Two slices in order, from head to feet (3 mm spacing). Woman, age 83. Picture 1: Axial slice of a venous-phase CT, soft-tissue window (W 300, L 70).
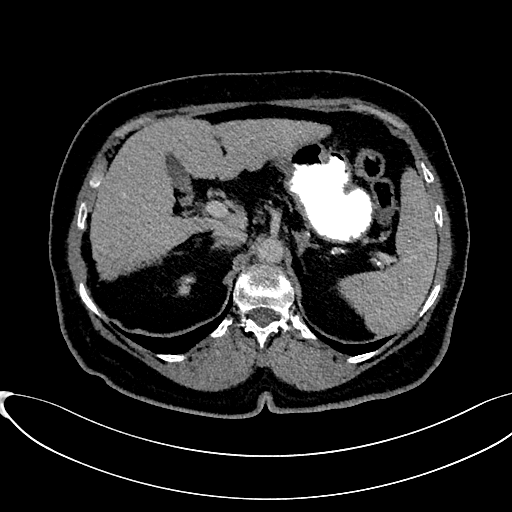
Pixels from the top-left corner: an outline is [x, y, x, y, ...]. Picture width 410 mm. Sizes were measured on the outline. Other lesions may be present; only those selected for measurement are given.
FINDINGS: The picture shows a perihepatic lymph node, 7 mm in short axis; outline [230, 200, 234, 205, 242, 206, 244, 212, 239, 213, 234, 211, 223, 201].
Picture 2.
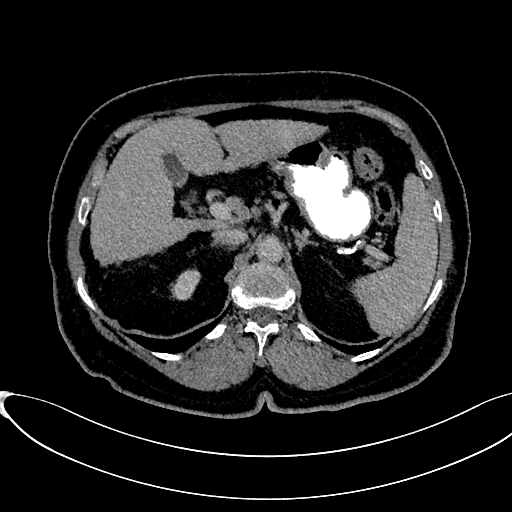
FINDINGS: A perihepatic lymph node is seen (11 mm in short axis); outline [229, 196, 236, 196, 240, 198, 242, 205, 247, 207, 248, 210, 247, 218, 242, 218, 229, 206, 227, 200].